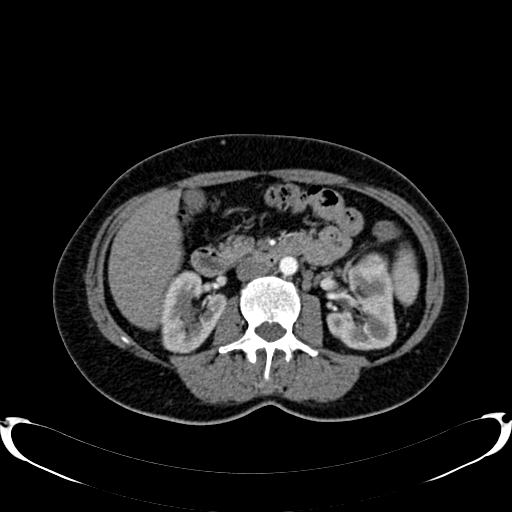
Picture 1: Contrast-enhanced CT, axial slice, soft-tissue window, mean of 3 thin slices.
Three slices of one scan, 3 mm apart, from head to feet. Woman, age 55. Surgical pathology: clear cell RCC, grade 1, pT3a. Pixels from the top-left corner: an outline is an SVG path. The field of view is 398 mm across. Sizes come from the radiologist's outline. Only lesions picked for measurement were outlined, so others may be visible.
- Edge of the left renal mass: 22 mm in long axis; outline M371 252L380 253L386 261V268L375 278L365 277L359 268L364 258Z
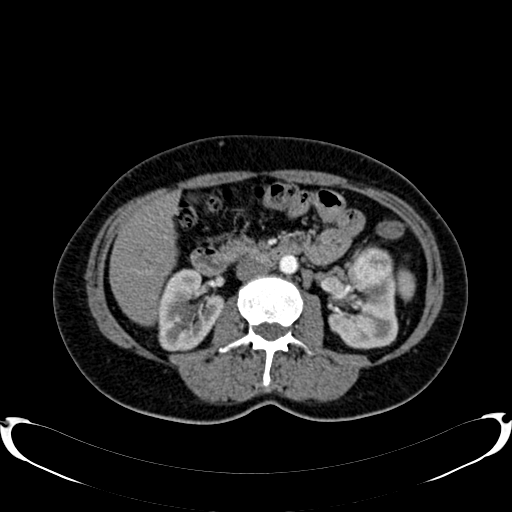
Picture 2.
- Edge of the left renal mass: 36 × 27 mm; outline M370 247H379L386 250L392 262L390 271L380 282L371 287L363 288L359 287L355 283L353 276L355 260L358 255L362 250Z
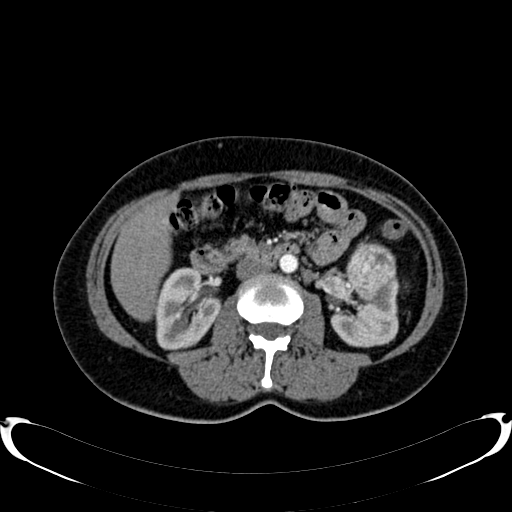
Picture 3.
- Left renal mass: 44 × 36 mm; outline M372 241L389 249L394 259V269L375 293L364 296L358 293L351 283L348 269L352 253L361 244Z